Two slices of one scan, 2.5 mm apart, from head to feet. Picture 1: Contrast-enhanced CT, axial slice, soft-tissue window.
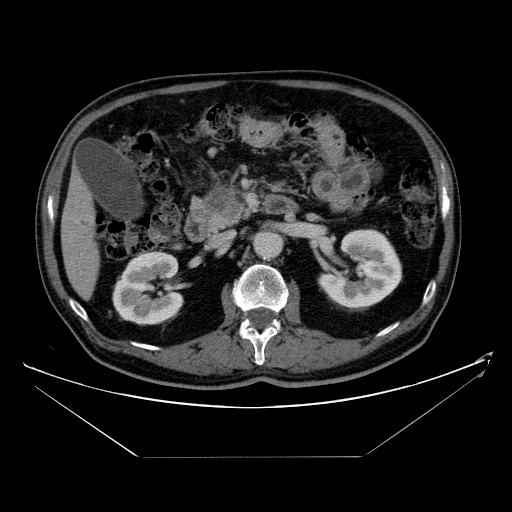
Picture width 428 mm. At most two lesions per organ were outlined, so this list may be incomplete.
The picture shows a tumor in the head of the pancreas, 3.4 cm in long axis.
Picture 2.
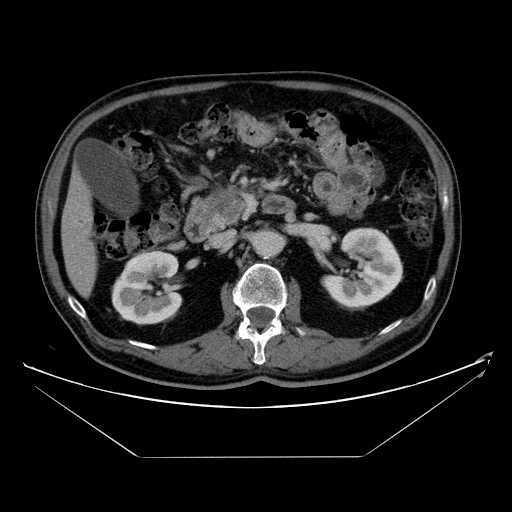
The picture shows a tumor in the head of the pancreas, 3.6 × 3.0 cm.
Pathology of the tumor in the head of the pancreas: pancreatic ductal adenocarcinoma.